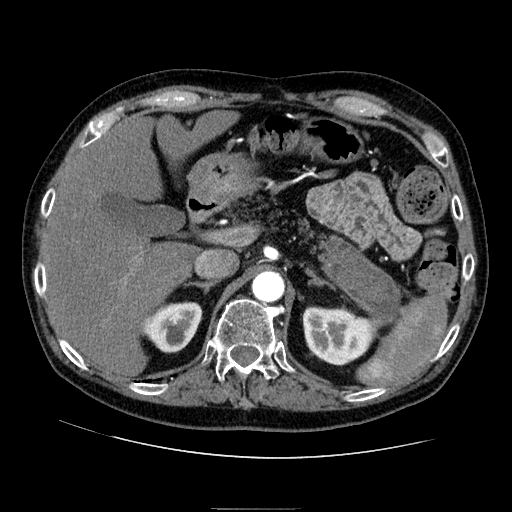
Picture 1: Arterial-phase CT, axial slice, soft-tissue window (W 360, L 60).
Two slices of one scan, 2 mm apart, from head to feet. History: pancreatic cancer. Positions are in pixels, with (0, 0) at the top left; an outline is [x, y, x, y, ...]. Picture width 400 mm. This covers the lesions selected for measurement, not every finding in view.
- Mass in the pancreas: 8.5 cm in long axis, mean 35 HU; outline [331, 236, 342, 238, 393, 279, 400, 295, 399, 311, 394, 322, 387, 326, 377, 326, 368, 313, 324, 273, 318, 258, 320, 242]
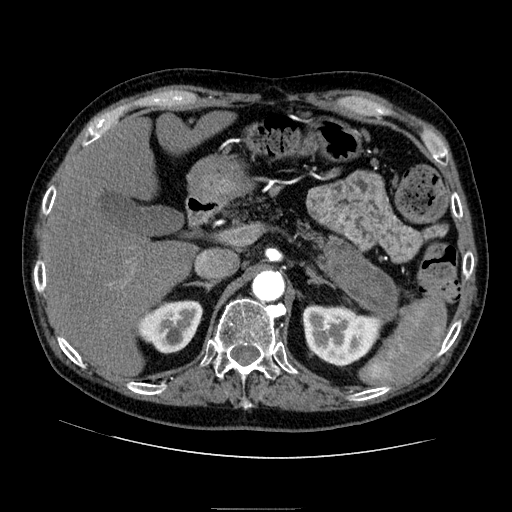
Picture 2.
- Mass in the pancreas: 8.0 × 3.2 cm, about 40 HU; outline [332, 237, 339, 237, 391, 278, 398, 298, 394, 316, 387, 319, 374, 314, 334, 283, 326, 271, 323, 254, 325, 241]